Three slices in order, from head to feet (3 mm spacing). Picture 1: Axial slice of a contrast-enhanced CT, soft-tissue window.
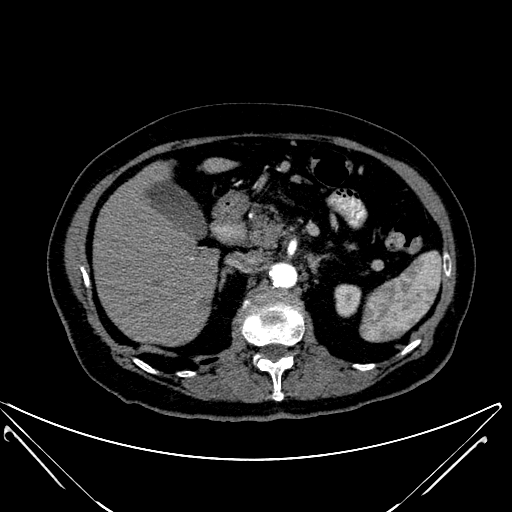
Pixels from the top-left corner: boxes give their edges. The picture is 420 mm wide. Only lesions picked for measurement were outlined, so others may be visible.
FINDINGS: The picture shows a hepatic lesion, 14 × 9 mm; box (left=197, top=297, right=208, bottom=312).
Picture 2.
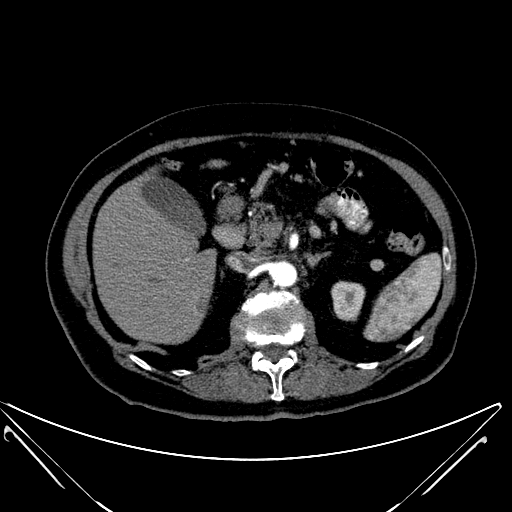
FINDINGS: Hepatic lesion: 15 × 10 mm; box (left=195, top=297, right=207, bottom=313).
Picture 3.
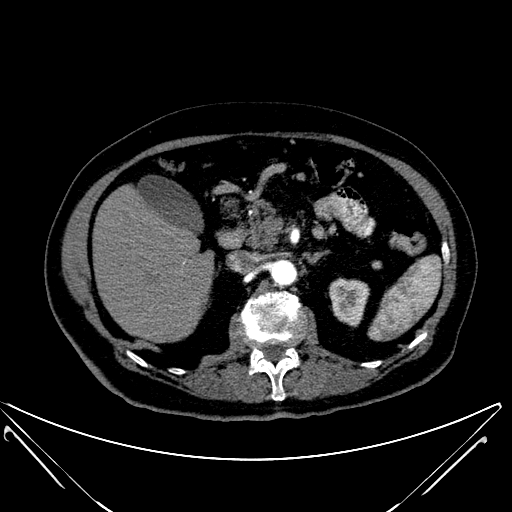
FINDINGS: The picture shows a hepatic lesion, 14 × 5 mm; box (left=199, top=298, right=205, bottom=313).